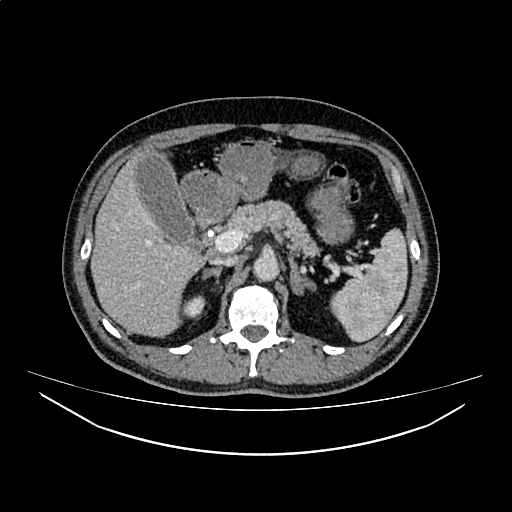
Picture 1: Axial slice of a contrast-enhanced CT, soft-tissue window (W 350, L 50).
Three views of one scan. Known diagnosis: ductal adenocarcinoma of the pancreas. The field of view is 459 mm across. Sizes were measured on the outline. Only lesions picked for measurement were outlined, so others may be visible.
- Left adrenal mass: 29 × 20 mm
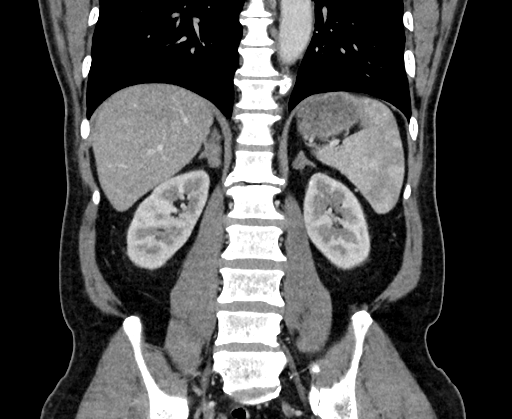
Picture 2: Contrast-enhanced CT, coronal reformat, soft-tissue window.
- Edge of the mass in the right adrenal gland: 26 mm in long axis
- Left adrenal mass: 23 × 14 mm
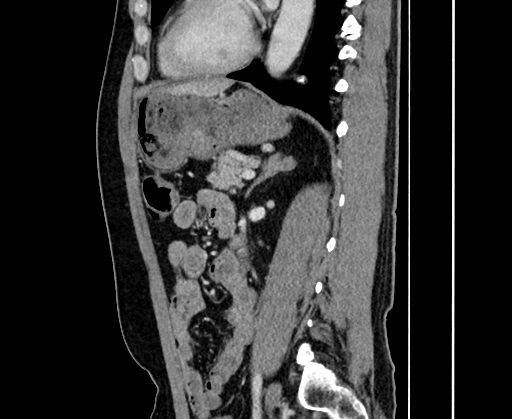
Picture 3: Sagittal reformat of a contrast-enhanced CT, soft-tissue window (W 350, L 50).
- Left adrenal mass: 32 × 13 mm
Whole left adrenal mass: 33 × 20 mm across and 19 mm from top to bottom; volume about 4.5 mL.